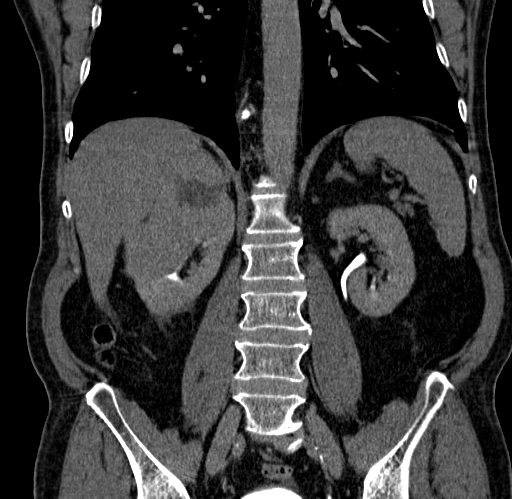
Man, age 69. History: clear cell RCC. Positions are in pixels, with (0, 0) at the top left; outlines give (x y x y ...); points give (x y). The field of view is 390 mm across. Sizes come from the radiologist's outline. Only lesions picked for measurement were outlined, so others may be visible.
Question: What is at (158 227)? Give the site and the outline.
Answer: Right renal mass, 6.0 × 4.9 cm, about 65 HU; outline (152 215 176 219 186 233 194 235 193 242 189 244 191 249 185 262 170 267 170 271 163 274 165 280 168 282 166 284 142 284 145 281 128 276 126 261 122 257 123 251 129 250 123 241 127 230 135 229 144 219).
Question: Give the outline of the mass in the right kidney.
Answer: Outline (193 152 206 152 220 167 228 189 225 191 232 201 234 216 233 227 223 238 198 239 195 234 189 233 179 219 158 213 155 210 154 201 158 188 165 184 176 164 187 159), 7.0 × 5.8 cm, mean 55 HU.
Delayed-phase CT, coronal reformat, soft-tissue window (W 450, L 110).